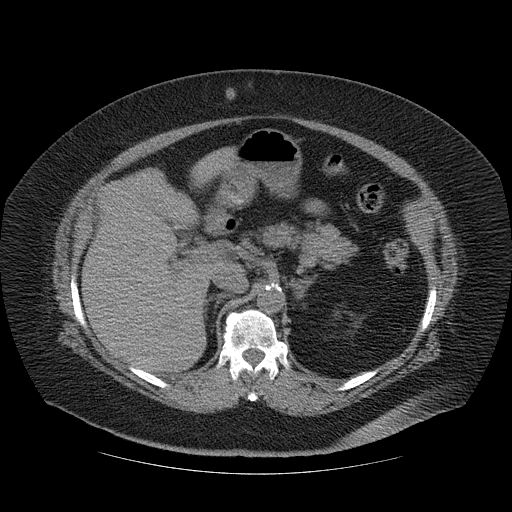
Picture 1: CT, axial slice, soft-tissue window (W 400, L 40).
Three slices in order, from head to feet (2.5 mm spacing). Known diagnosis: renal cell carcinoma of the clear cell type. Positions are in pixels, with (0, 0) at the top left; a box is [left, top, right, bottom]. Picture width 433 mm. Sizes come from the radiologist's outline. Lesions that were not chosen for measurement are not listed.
- Lesion in the left adrenal gland: 16 × 13 mm, averaging 10 HU; box [292, 282, 306, 299]
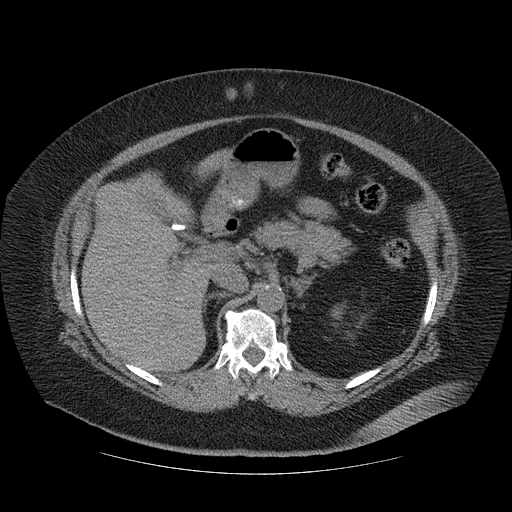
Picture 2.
- Edge of the lesion in the left adrenal gland: 12 × 8 mm; box [293, 283, 304, 296]
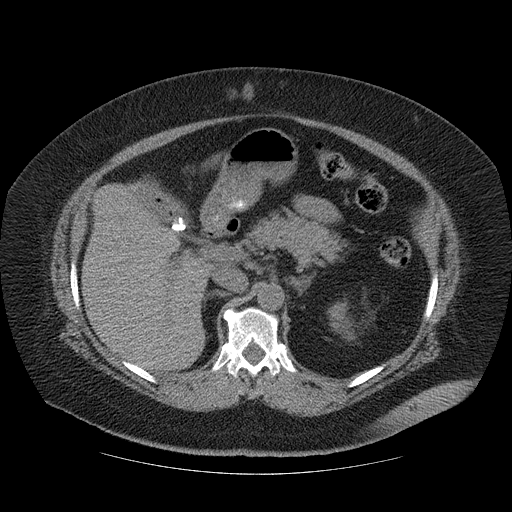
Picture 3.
- Outer part of the lesion in the left adrenal gland: 8 × 6 mm; box [296, 286, 302, 295]